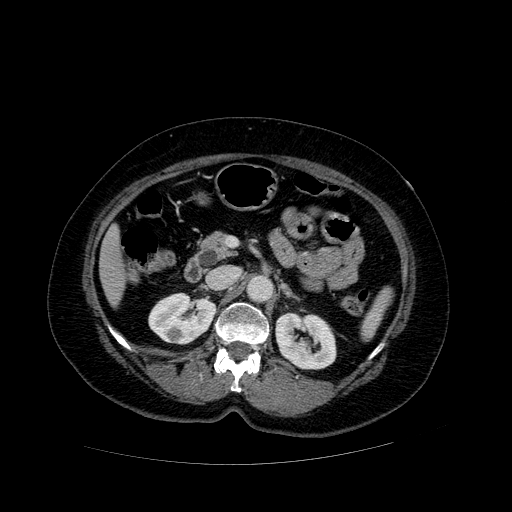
Axial slice of a venous-phase CT, soft-tissue window (W 400, L 90).
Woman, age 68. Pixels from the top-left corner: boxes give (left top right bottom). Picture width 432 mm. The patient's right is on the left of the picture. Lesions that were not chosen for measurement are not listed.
Mass in the right kidney: 15 mm in long axis, averaging 85 HU; box (166 326 182 341).
The mass in the right kidney proved to be renal cell carcinoma of the clear cell type.